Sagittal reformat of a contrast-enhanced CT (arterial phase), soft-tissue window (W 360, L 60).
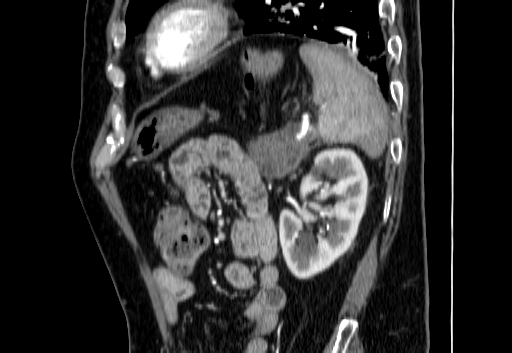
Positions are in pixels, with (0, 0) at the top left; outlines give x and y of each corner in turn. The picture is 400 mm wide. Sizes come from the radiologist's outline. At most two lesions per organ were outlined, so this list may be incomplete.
FINDINGS: The picture shows a tumor in the pancreas, 5.1 × 4.0 cm, averaging 35 HU; <outline>287 120 300 123 303 131 296 133 297 137 306 138 310 141 309 145 314 147 282 178 265 178 259 173 259 167 249 150 252 141 281 129</outline>.